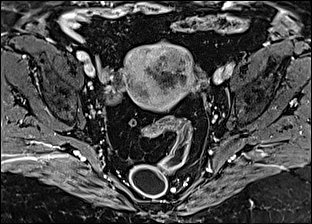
Picture 1: Axial slice of a post-contrast fat-suppressed T1-weighted MRI.
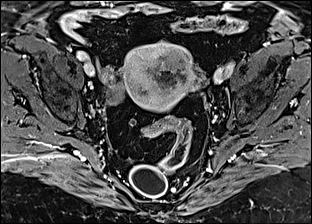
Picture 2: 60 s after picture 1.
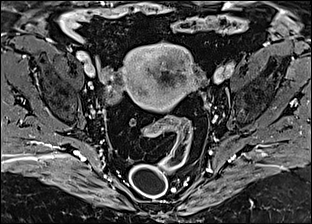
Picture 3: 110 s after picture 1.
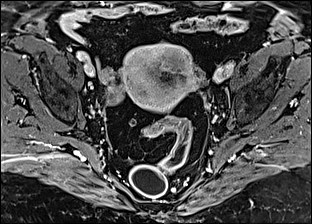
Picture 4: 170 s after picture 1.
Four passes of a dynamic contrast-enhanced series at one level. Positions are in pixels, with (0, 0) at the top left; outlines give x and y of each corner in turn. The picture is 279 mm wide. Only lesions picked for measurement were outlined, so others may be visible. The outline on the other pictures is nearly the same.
The uterus (wall and tumor together) is seen (67 mm in long axis); <outline>167 41 184 48 190 54 193 62 194 79 189 90 174 107 166 111 156 112 143 109 131 100 123 81 122 65 126 55 134 48</outline>.
Pathology of the tumor in the uterus: endometrioid endometrial carcinoma.